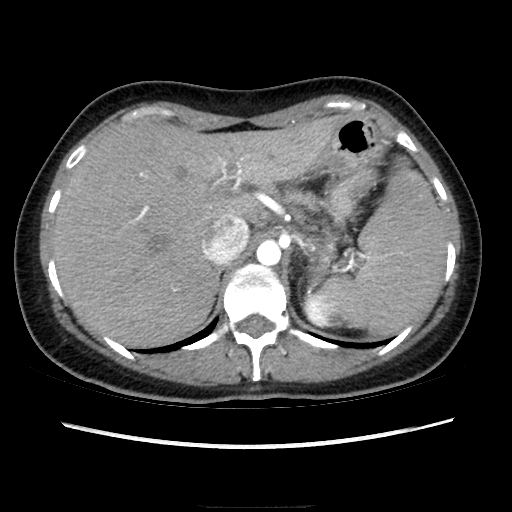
Picture 1: Axial slice of a contrast-enhanced CT, soft-tissue window (W 350, L 50).
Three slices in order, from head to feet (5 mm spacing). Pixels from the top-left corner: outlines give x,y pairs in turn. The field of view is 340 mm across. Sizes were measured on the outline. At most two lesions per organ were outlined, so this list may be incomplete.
- Edge of the mass in the pancreas: 21 × 16 mm; outline (317,236,325,236,332,239,336,251,335,256,331,259,326,260,322,260,316,257,310,250,309,246,309,238)
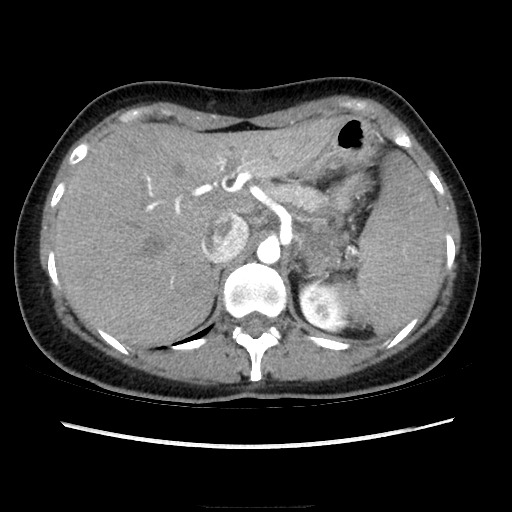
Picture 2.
- Edge of the mass in the pancreas: 31 × 28 mm; outline (323,233,332,233,342,249,341,261,338,267,327,268,321,273,314,275,302,256,303,244,306,238)
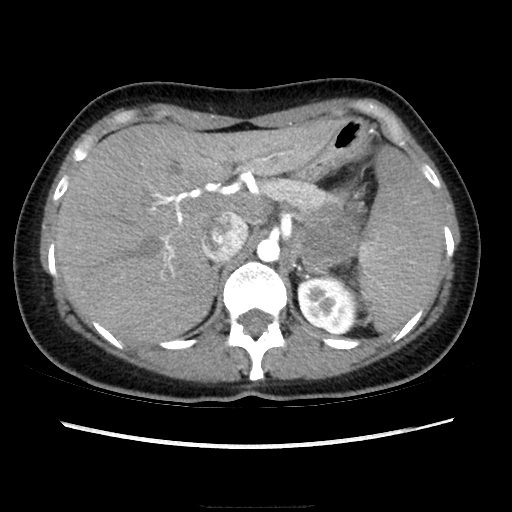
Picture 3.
- Mass in the pancreas: 46 × 38 mm, mean 65 HU; outline (322,206,330,206,357,227,358,242,355,253,348,260,328,272,316,273,306,270,299,254,299,242,305,226,315,211)
Tissue diagnosis of the mass in the pancreas: ductal adenocarcinoma of the pancreas.